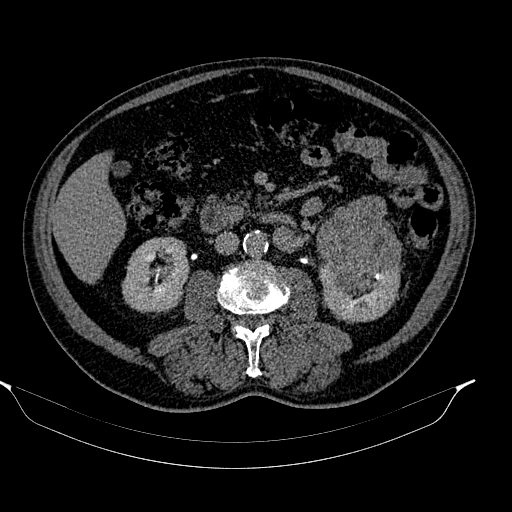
Picture 1: Axial slice of a contrast-enhanced CT, soft-tissue window (W 400, L 90).
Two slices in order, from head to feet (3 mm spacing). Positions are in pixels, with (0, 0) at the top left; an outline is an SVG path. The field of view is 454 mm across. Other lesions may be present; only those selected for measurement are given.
FINDINGS:
1. A retroperitoneal lymph node is seen (1.9 cm in short axis, about 65 HU); outline M280 226L288 227L293 233L296 239V247L295 250L290 252L283 251L274 244L272 234L275 228Z.
2. The picture shows a left renal mass, 8.9 × 7.6 cm, about 55 HU; outline M365 195H378L386 204L387 219L400 242V256L391 269L375 271L372 282L366 288L347 290L336 283L318 252V231L337 209Z.
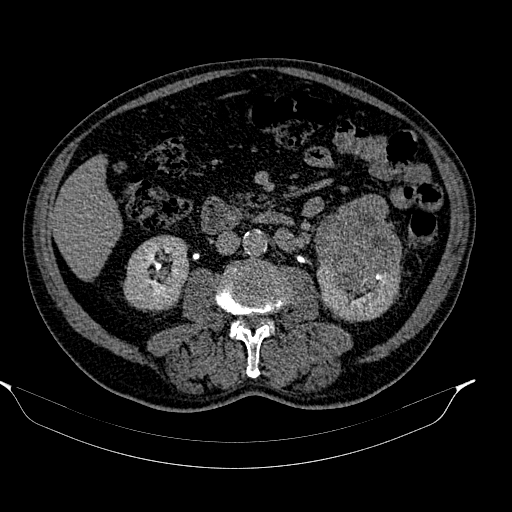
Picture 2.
FINDINGS:
1. A retroperitoneal lymph node is seen (2.4 × 1.8 cm, mean 65 HU); outline M280 228H286L294 234L296 240L295 249L287 251L279 248L274 238L276 230Z.
2. A left renal mass is seen (8.9 × 7.8 cm, about 55 HU); outline M373 194L386 204L399 244L400 258L395 268L375 276L372 289L361 292L349 291L338 285L319 256L315 245V233L330 213L363 195Z.
IMPRESSION: The left renal mass proved to be clear cell renal cell carcinoma.